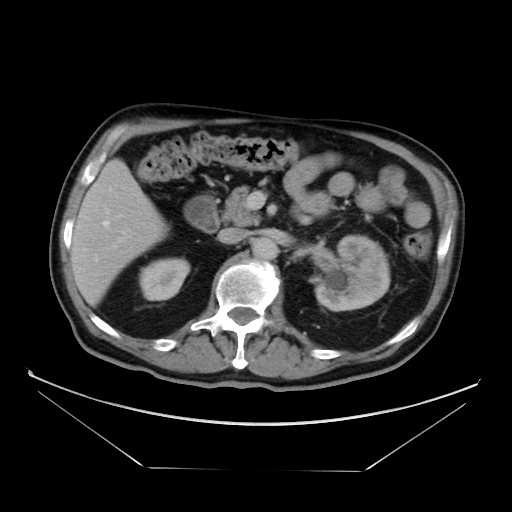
Picture 1: Axial slice of a contrast-enhanced CT, soft-tissue window.
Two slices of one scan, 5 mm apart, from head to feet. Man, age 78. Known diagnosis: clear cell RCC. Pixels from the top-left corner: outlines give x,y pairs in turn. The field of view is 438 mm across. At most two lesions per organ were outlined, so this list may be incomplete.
FINDINGS: The picture shows the edge of the mass in the left kidney, 34 × 30 mm; outline (369,258,371,259,373,264,373,288,365,294,353,294,349,288,348,276,342,269,342,265,343,264,350,264,358,267,362,259).
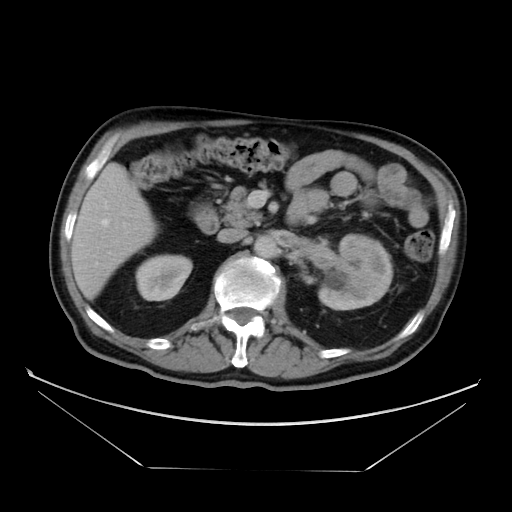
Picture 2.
FINDINGS:
1. The picture shows a tumor inside the left renal vein, 53 × 17 mm; outline (281,235,302,236,330,247,335,252,335,263,330,265,318,263,284,241).
2. Edge of the mass in the left kidney: 46 × 40 mm; outline (362,247,370,252,371,268,378,274,379,283,370,293,349,298,343,291,346,277,336,268,335,262,351,249).